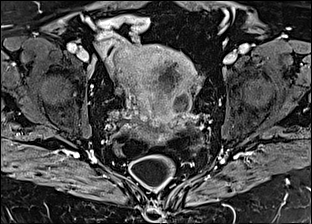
Picture 1: Post-contrast fat-suppressed T1-weighted MRI, axial slice.
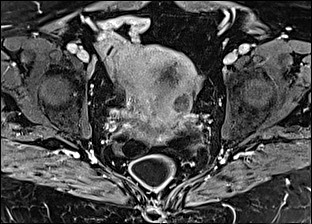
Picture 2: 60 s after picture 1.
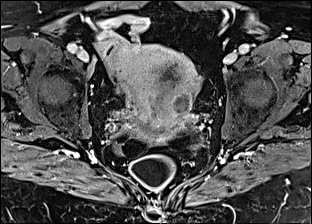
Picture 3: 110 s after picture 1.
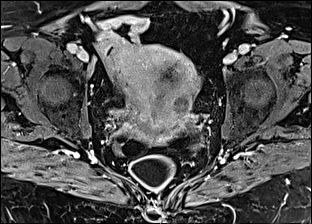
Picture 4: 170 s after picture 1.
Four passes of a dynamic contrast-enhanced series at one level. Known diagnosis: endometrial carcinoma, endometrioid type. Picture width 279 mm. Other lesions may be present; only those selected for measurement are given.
The picture shows the tumor-bearing uterus, 84 mm in long axis.